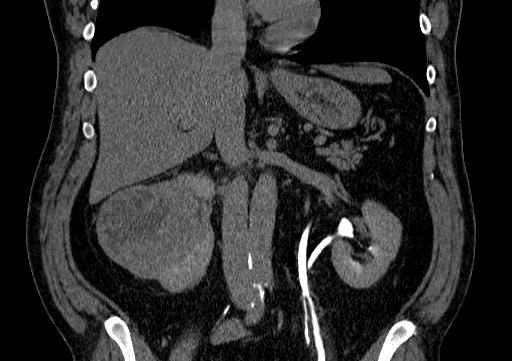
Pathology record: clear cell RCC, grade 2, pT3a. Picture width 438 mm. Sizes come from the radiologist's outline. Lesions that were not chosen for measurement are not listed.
Measured lesion:
- Mass in the right kidney: 11.2 × 8.2 cm
Contrast-enhanced CT (delayed phase), coronal reformat, soft-tissue window.